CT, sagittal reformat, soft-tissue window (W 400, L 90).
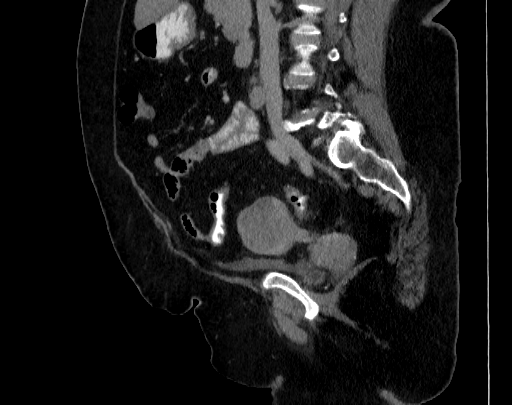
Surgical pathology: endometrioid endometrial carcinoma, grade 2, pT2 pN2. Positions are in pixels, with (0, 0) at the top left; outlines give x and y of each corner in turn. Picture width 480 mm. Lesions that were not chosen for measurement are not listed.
| Finding | Details | Position |
|---|---|---|
| Retroperitoneal lymph node | 16 mm in short axis | <outline>255 85 262 85 261 89 265 94 263 105 260 111 257 111 254 109 251 108 249 103 249 93</outline> |
| Uterus (wall and tumor together) (part 1 of 2) | 68 × 56 mm | <outline>266 195 272 195 284 202 294 223 306 232 306 236 294 240 296 242 280 254 258 254 248 249 240 239 236 219 240 210 251 207 258 198</outline> |
| Uterus (wall and tumor together) (part 2 of 2) | 47 × 37 mm | <outline>340 232 351 237 355 244 357 245 354 247 357 250 355 258 351 263 351 265 342 273 330 271 328 269 330 268 329 266 316 265 313 262 314 258 310 257 313 253 308 250 312 245 317 244 317 242 320 241 318 238 322 236 320 234 338 234</outline> |